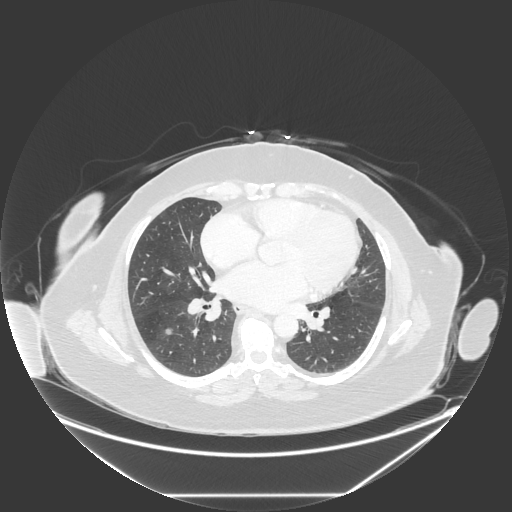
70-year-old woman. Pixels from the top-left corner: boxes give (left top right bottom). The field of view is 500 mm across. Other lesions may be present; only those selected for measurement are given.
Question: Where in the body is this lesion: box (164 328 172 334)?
Answer: Metastasis in the right lung, 8 × 6 mm.
Axial slice of a CT through the chest, lung window.